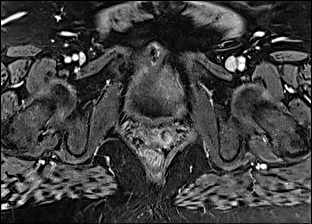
Post-contrast fat-suppressed T1-weighted MRI, axial slice.
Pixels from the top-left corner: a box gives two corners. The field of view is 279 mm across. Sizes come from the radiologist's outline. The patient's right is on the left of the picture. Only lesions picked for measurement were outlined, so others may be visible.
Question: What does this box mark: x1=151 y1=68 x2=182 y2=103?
Answer: Edge of the uterus, 33 mm in long axis.